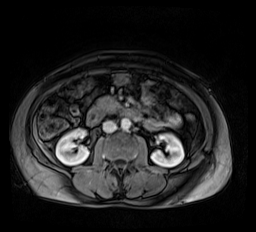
Picture 1: Post-contrast fat-suppressed T1-weighted MRI, axial slice.
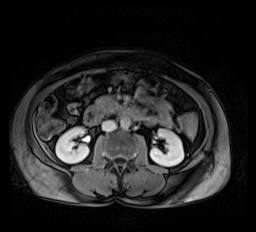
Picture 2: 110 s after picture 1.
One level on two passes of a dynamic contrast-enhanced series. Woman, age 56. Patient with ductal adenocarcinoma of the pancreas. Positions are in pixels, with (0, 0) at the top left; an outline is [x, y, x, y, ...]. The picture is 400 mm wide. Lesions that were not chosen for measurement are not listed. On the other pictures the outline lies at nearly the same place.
- Pancreatic mass: 4.0 cm in long axis; outline [107, 96, 115, 99, 119, 107, 115, 112, 105, 113, 101, 112, 95, 107, 95, 101, 100, 97]